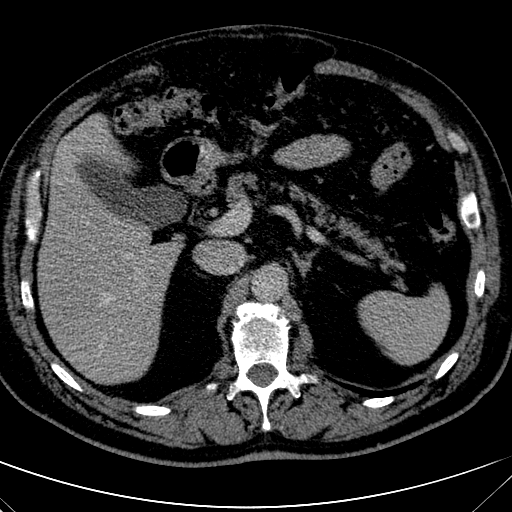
Picture 1: Axial slice of a venous-phase CT, soft-tissue window (W 300, L 70), mean of 3 thin slices.
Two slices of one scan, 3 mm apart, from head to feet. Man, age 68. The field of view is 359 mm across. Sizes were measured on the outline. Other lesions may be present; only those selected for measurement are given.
The picture shows the edge of the left adrenal lesion, 6 mm in long axis.
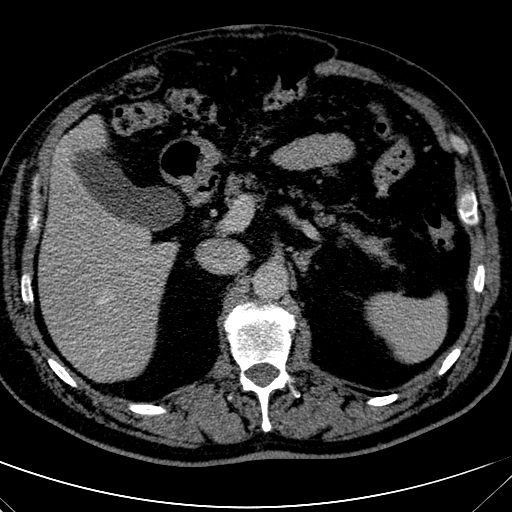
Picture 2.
The picture shows a left adrenal lesion, 12 mm in long axis, mean 55 HU.